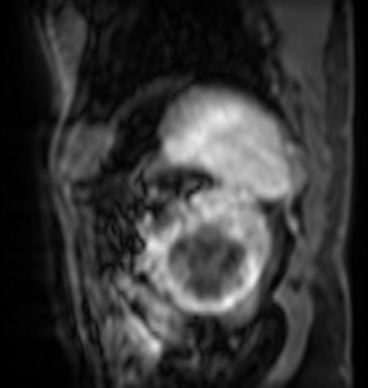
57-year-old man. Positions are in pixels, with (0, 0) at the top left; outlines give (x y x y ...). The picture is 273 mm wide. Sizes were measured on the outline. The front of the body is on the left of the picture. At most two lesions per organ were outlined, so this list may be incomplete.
FINDINGS: Tumor in the left kidney: 98 mm in long axis; outline (183 202 217 202 222 206 240 206 246 210 263 211 265 220 260 228 270 236 260 255 253 293 228 303 216 310 182 310 167 293 148 257 147 235 142 229 147 224 144 219 168 214 173 207).
IMPRESSION: Pathology of the tumor in the left kidney: clear cell renal cell carcinoma.
Sagittal reformat of a post-contrast fat-suppressed T1-weighted MRI.